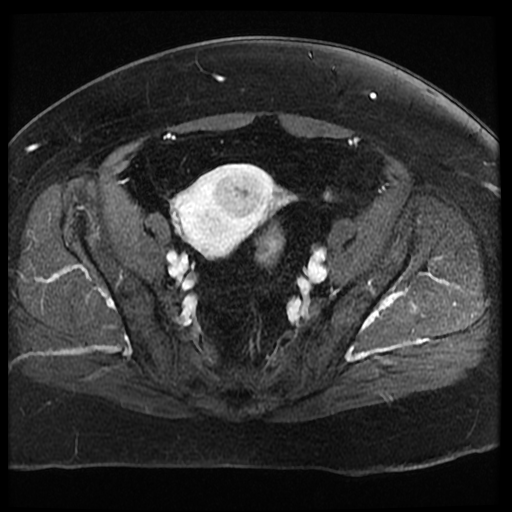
Picture 1: Axial slice of a post-contrast fat-suppressed T1-weighted MRI. 320 mm wide.
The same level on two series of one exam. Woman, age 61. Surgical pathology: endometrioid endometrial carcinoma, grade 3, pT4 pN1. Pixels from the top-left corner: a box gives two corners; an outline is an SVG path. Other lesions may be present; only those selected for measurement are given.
Measured lesions: The picture shows the outer part of the uterine lesion, 9 × 6 mm; box x1=204 y1=208 x2=215 y2=220. The picture shows a uterine tumor, 36 mm in long axis; outline M230 171H254L262 174L266 182V197L257 212L240 220L225 219L212 202L211 191L214 181Z.
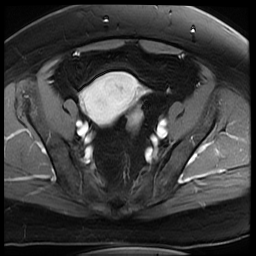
Picture 2: Axial slice of a post-contrast fat-suppressed T1-weighted MRI. 280 mm wide.
The picture shows a uterine lesion, 14 × 8 mm; box x1=94 y1=98 x2=105 y2=104. The picture shows a uterine tumor, 36 mm in long axis; outline M114 73L125 74L130 76L134 82V88L133 92L125 100L120 103H116L111 101L105 94L103 89V83L105 77Z.